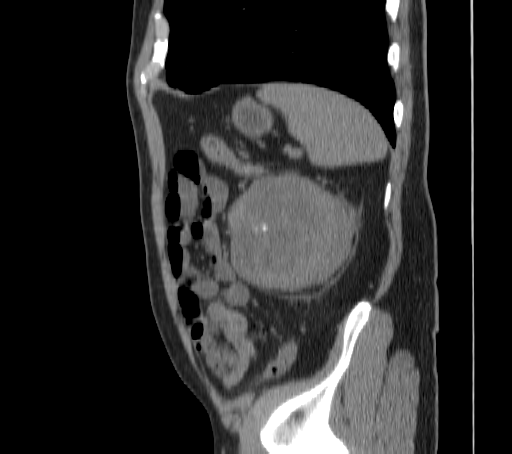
CT without IV contrast, sagittal reformat, soft-tissue window.
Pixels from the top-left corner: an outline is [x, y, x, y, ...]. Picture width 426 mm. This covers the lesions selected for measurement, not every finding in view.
- Left renal mass: 101 × 89 mm; outline [281, 173, 297, 173, 325, 191, 332, 199, 338, 213, 332, 232, 330, 251, 324, 266, 312, 280, 297, 287, 271, 291, 243, 280, 234, 268, 228, 213, 236, 199, 257, 177, 275, 177]
Tissue diagnosis of the left renal mass: renal cell carcinoma of the clear cell type.